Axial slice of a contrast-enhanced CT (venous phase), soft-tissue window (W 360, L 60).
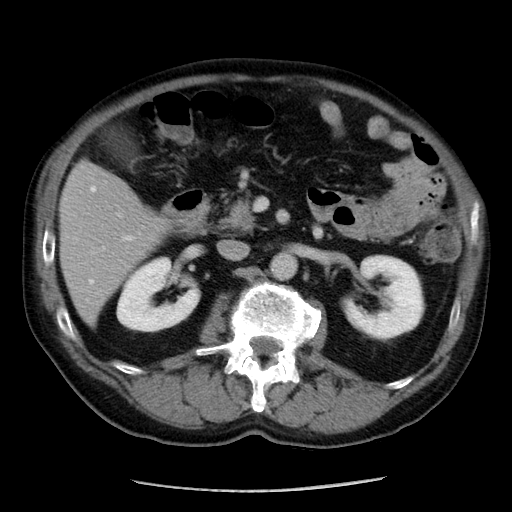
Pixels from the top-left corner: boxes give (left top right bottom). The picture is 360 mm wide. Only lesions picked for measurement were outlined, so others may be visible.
- Mass in the pancreas: 2.5 × 2.2 cm, averaging 55 HU; box (221 199 253 231)
Tissue diagnosis of the mass in the pancreas: ductal adenocarcinoma of the pancreas.